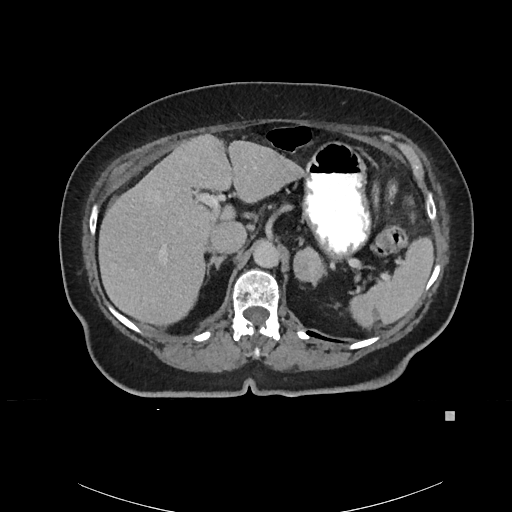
Picture 1: Contrast-enhanced CT (venous phase), axial slice, soft-tissue window (W 400, L 50), mean of 3 thin slices.
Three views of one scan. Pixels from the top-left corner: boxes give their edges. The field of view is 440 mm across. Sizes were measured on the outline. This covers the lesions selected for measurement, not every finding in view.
Selected for measurement:
- Mass in the left adrenal gland: 31 × 27 mm, averaging 85 HU; box (left=293, top=247, right=323, bottom=282)
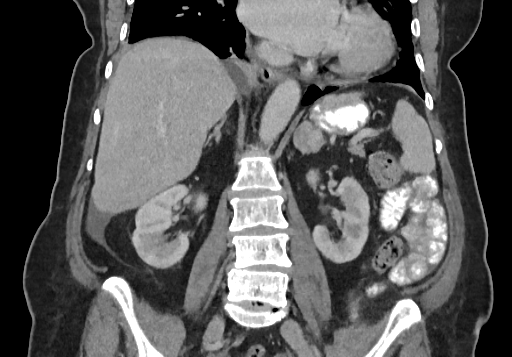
Picture 2: Contrast-enhanced CT (venous phase), coronal reformat, soft-tissue window (W 400, L 50).
- Mass in the left adrenal gland: 30 × 27 mm, averaging 80 HU; box (left=293, top=121, right=323, bottom=152)
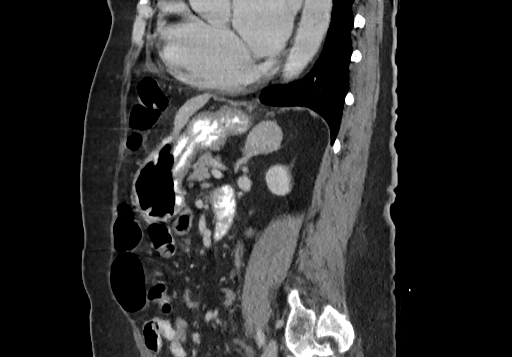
Picture 3: Venous-phase CT, sagittal reformat, soft-tissue window (W 400, L 50).
- Mass in the left adrenal gland: 32 mm in long axis, about 85 HU; box (left=247, top=121, right=282, bottom=152)
Whole mass in the left adrenal gland: 31 × 27 × 28 mm (long axis, short axis, height); volume about 12 mL.